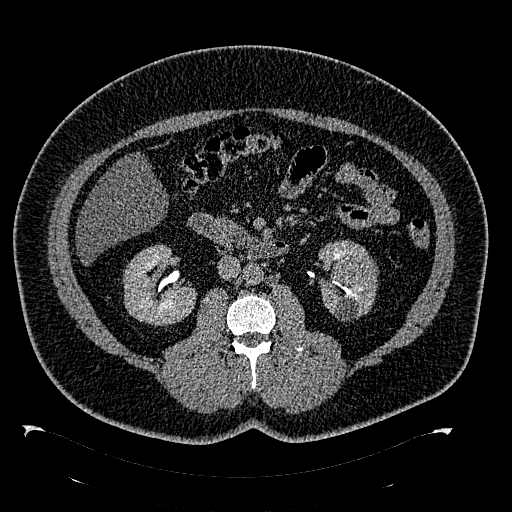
TECHNIQUE: Axial slice of a delayed-phase CT, soft-tissue window.
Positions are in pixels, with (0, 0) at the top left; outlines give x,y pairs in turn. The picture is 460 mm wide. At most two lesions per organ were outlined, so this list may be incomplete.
FINDINGS: A tumor in the left kidney is seen (3.2 × 2.9 cm); outline (356,252,361,254,367,263,367,273,358,282,341,282,337,279,334,274,335,260,338,255,343,253).
IMPRESSION: Pathology of the tumor in the left kidney: renal cell carcinoma of the clear cell type.